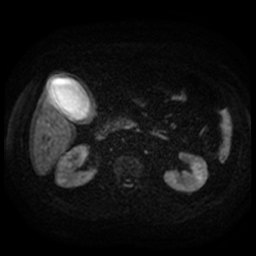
Axial slice of a diffusion-weighted MRI (b = 600).
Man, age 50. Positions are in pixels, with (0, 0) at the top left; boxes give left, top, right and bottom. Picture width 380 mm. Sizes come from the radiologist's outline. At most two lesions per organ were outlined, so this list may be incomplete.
Measured lesion: The picture shows a mass in the head of the pancreas, 2.1 × 1.5 cm; <box>124 119 137 128</box>.
Pathology of the mass in the head of the pancreas: ductal adenocarcinoma of the pancreas.